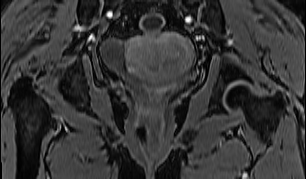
Post-contrast fat-suppressed T1-weighted MRI, coronal reformat.
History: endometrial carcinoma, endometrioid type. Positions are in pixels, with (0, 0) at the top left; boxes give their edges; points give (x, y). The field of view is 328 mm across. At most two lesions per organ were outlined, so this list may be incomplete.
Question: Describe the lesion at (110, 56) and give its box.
Answer: Edge of the mass in the right ovary, 41 × 27 mm; box (left=99, top=37, right=123, bottom=72).
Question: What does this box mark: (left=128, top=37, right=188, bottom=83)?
Answer: Uterine tumor, 66 mm in long axis.